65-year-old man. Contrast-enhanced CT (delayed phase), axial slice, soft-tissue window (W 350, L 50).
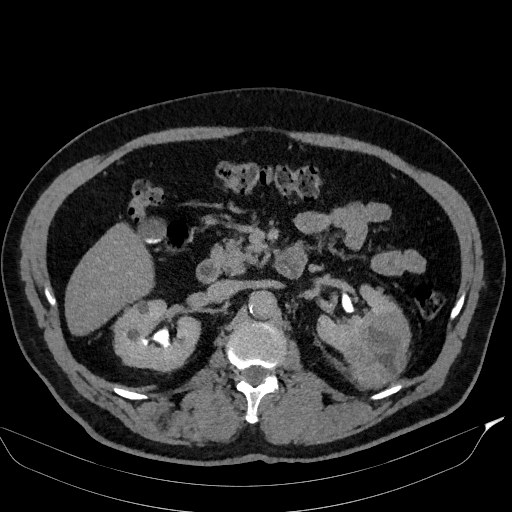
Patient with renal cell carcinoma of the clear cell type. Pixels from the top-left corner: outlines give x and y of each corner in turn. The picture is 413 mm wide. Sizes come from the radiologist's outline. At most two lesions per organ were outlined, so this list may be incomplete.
Mass in the left kidney: 76 × 55 mm, averaging 40 HU; <outline>388 299 399 308 409 327 407 359 403 371 393 380 381 387 364 389 352 378 343 356 343 334 353 316 363 315 376 300</outline>.